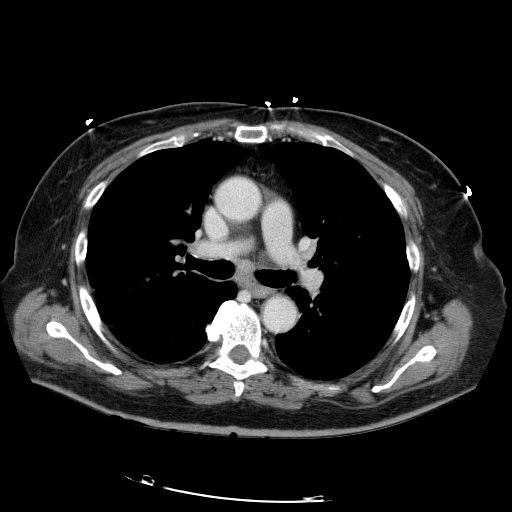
Contrast-enhanced CT, axial slice through the chest, soft-tissue window (W 350, L 50), mean of 3 thin slices.
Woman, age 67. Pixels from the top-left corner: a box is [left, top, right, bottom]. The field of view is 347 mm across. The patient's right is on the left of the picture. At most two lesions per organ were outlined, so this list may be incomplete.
The picture shows a mediastinal lymph node, 1.4 cm in short axis, about 75 HU; box [235, 260, 254, 287].